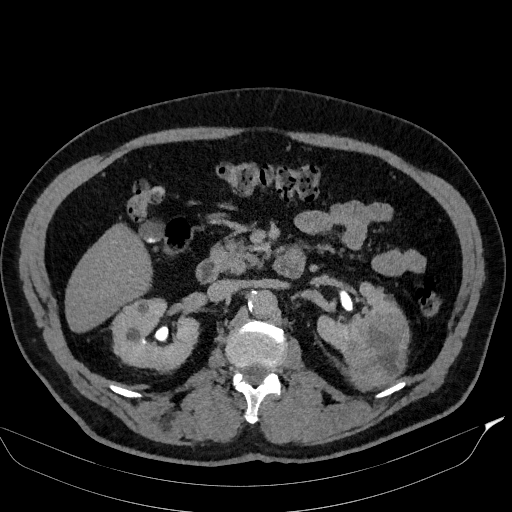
Axial slice of a contrast-enhanced CT (delayed phase), soft-tissue window (W 350, L 50).
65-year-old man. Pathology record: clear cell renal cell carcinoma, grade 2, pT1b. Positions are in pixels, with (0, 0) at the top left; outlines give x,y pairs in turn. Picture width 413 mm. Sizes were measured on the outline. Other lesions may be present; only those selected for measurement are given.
A left renal mass is seen (7.6 cm in long axis, averaging 40 HU); outline (388,300,399,307,407,321,409,338,405,364,399,375,387,383,368,390,358,389,350,380,343,357,343,336,354,314,363,317,377,301).